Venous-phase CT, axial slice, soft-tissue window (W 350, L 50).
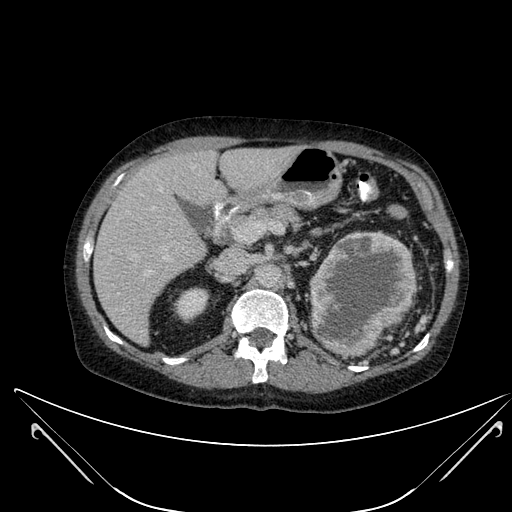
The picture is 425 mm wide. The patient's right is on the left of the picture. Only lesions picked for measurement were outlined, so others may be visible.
FINDINGS: The picture shows a mass in the left kidney, 108 mm in long axis, averaging 50 HU.
IMPRESSION: Pathology of the mass in the left kidney: renal cell carcinoma of the clear cell type.